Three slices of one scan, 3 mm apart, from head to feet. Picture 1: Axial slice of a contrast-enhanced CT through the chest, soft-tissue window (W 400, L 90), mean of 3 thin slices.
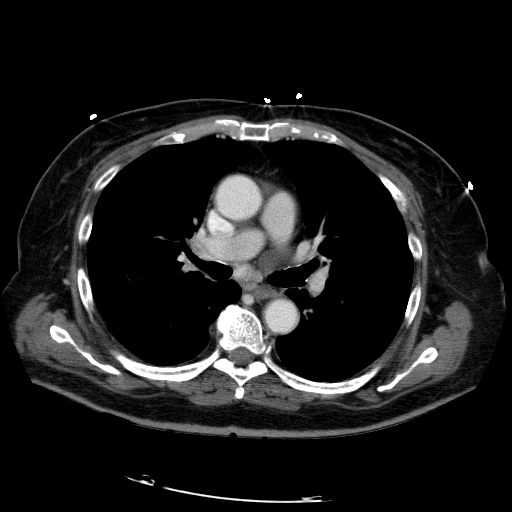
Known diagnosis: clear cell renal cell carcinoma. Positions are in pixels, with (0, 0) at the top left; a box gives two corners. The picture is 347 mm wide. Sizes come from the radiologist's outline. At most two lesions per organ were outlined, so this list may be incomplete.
[{"finding": "mediastinal lymph node", "details": "21 × 16 mm, averaging 110 HU", "box": "x1=233 y1=263 x2=261 y2=290"}]
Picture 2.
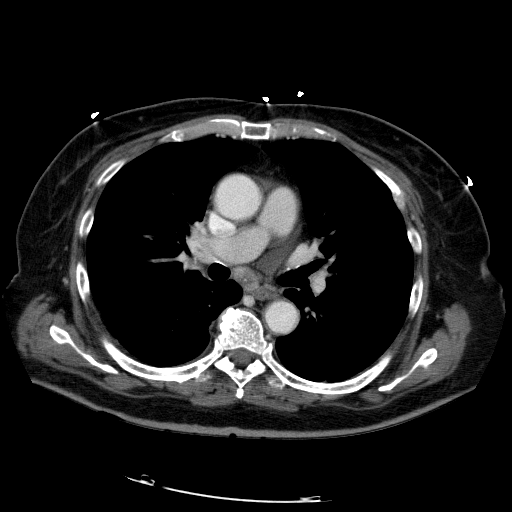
[{"finding": "mediastinal lymph node", "details": "21 × 13 mm, averaging 80 HU", "box": "x1=233 y1=265 x2=259 y2=290"}]
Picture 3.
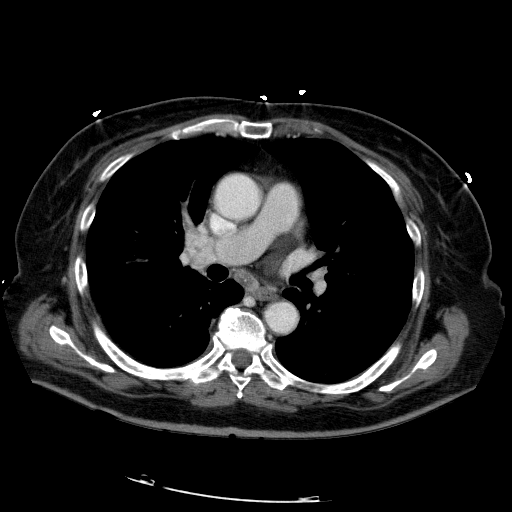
[{"finding": "mediastinal lymph node", "details": "20 × 11 mm, about 75 HU", "box": "x1=234 y1=269 x2=259 y2=291"}]